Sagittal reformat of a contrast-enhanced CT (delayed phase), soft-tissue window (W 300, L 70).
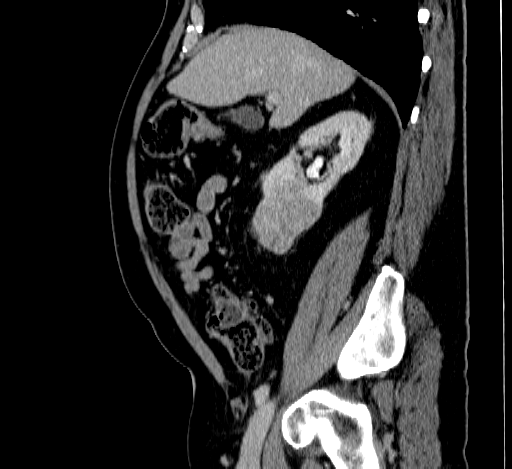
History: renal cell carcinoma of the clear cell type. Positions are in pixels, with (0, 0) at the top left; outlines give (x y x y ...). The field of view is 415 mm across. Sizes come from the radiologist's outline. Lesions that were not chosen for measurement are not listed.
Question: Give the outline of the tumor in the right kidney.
Answer: Outline (277 175 282 175 284 179 294 183 301 194 316 200 320 211 315 222 293 239 290 248 283 253 273 253 258 243 250 223 262 201 263 181), 6.4 × 5.2 cm, about 90 HU.